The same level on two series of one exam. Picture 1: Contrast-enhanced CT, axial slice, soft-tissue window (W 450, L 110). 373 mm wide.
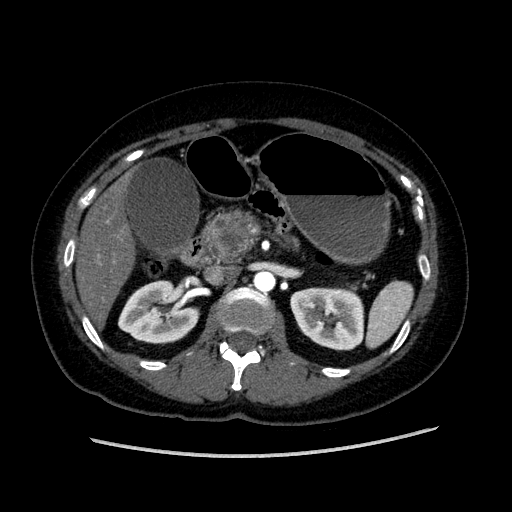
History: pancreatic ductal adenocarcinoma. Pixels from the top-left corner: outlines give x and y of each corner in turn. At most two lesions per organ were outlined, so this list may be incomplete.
FINDINGS: The picture shows a tumor in the head of the pancreas, 26 × 20 mm, mean 60 HU; <outline>229 223 248 233 248 248 239 253 229 253 218 237 218 230 222 225</outline>.
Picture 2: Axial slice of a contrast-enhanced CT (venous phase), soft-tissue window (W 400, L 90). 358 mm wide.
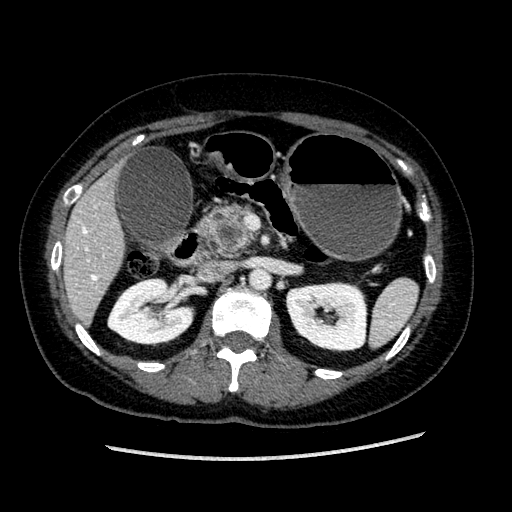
FINDINGS: The picture shows a tumor in the head of the pancreas, 26 × 21 mm, averaging 80 HU; <outline>222 219 226 219 245 226 248 233 247 244 236 250 223 248 215 232 214 228 216 223</outline>.
Mean attenuation of the tumor in the head of the pancreas: 60 HU on picture 1 and 80 HU on picture 2 (venous phase).